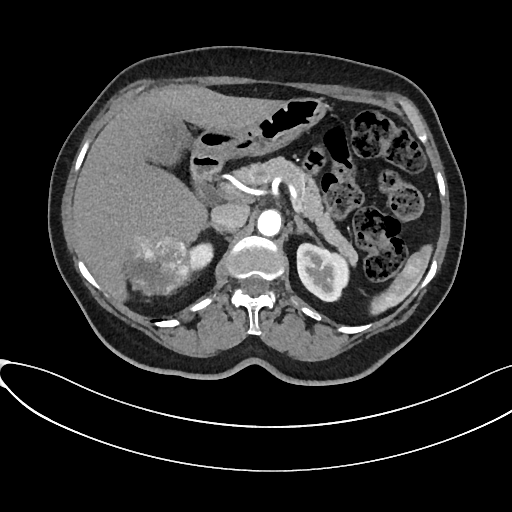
Picture 1: Axial slice of a contrast-enhanced CT (arterial phase), soft-tissue window (W 400, L 40).
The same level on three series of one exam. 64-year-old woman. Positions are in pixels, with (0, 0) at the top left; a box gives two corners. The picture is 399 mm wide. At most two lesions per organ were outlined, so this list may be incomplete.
The picture shows a right renal mass, 52 mm in long axis, mean 65 HU; box x1=124 y1=233 x2=188 y2=294. The picture shows the edge of the lesion in the left adrenal gland, 7 × 6 mm; box x1=296 y1=226 x2=304 y2=233.
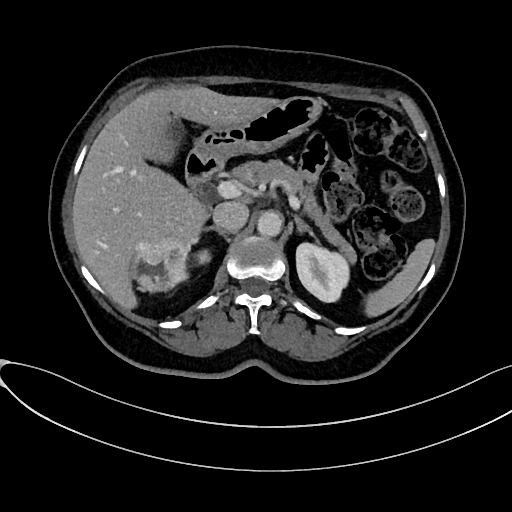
Picture 2: Axial slice of a contrast-enhanced CT (venous phase), soft-tissue window (W 450, L 110).
A right renal mass is seen (48 × 45 mm, about 125 HU); box x1=130 y1=237 x2=188 y2=292.
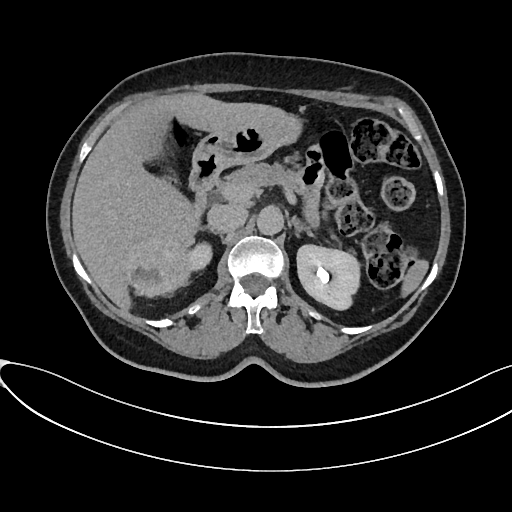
Picture 3: Delayed-phase CT, axial slice, soft-tissue window (W 400, L 50).
The picture shows a right renal mass, 53 × 43 mm, averaging 80 HU; box x1=121 y1=240 x2=188 y2=296.
The right renal mass measures 65 HU on picture 1 (arterial phase), 125 HU on picture 2 (venous phase) and 80 HU on picture 3 (delayed phase).
The right renal mass proved to be clear cell renal cell carcinoma.